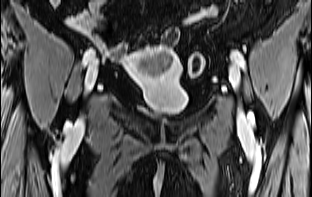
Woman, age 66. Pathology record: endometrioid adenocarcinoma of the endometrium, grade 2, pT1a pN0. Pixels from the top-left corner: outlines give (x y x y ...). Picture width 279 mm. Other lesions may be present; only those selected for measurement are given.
- Tumor-bearing uterus: 72 × 47 mm; outline (158 45 171 47 178 56 182 68 178 81 187 94 187 104 180 113 167 115 152 111 146 104 140 87 124 68 122 60 124 56 137 49)
Coronal reformat of a fat-suppressed T1-weighted MRI.